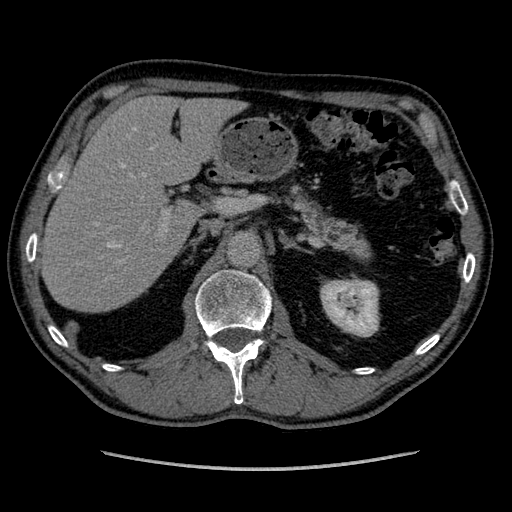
Picture 1: Axial slice of a CT, soft-tissue window.
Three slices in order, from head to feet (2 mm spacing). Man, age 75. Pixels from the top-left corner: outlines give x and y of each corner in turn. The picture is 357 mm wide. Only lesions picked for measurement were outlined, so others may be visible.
FINDINGS: The region outlined for the tumor in the pancreas is seen (74 × 21 mm); <outline>301 187 329 213 364 233 371 249 370 259 363 260 341 251 312 233 294 206 291 189</outline>.
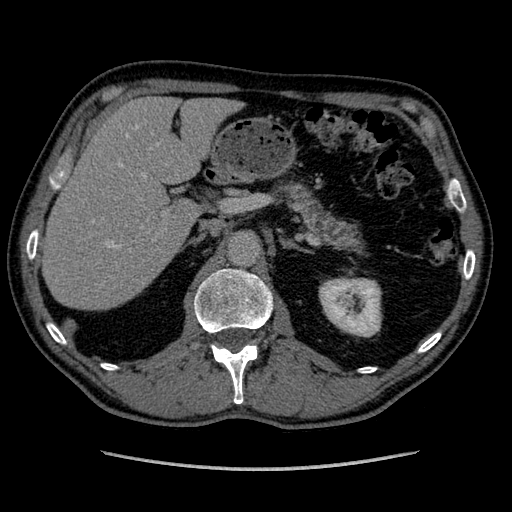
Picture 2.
FINDINGS: The region outlined for the tumor in the pancreas is seen (68 × 19 mm); <outline>299 183 331 214 360 230 363 250 355 251 337 246 316 234 290 197 288 186</outline>.
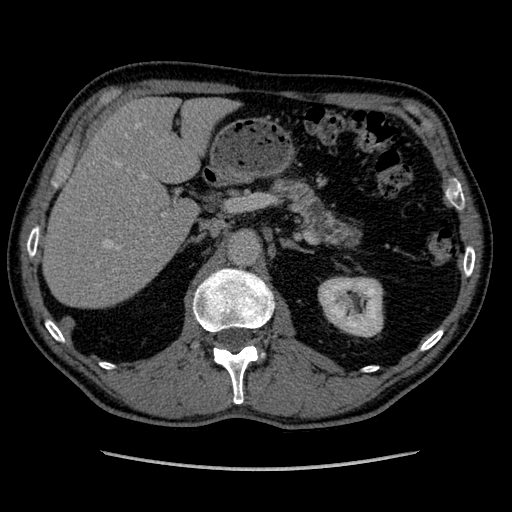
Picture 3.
FINDINGS: Region outlined for the tumor in the pancreas: 58 × 18 mm; <outline>301 179 307 182 331 216 348 224 351 235 346 243 333 243 307 224 289 194 288 186 291 180</outline>.